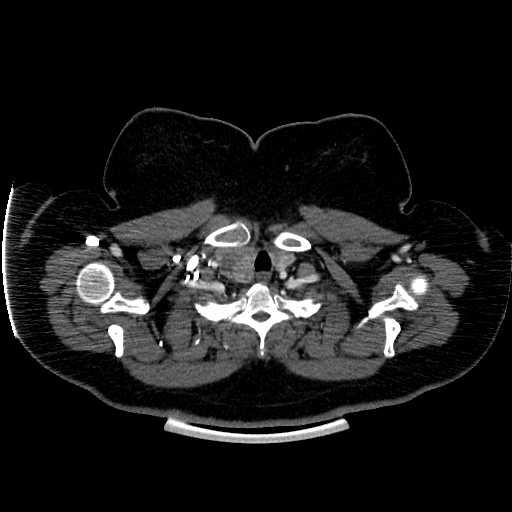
Picture 1: Axial slice of an arterial-phase CT, soft-tissue window, mean of 3 thin slices.
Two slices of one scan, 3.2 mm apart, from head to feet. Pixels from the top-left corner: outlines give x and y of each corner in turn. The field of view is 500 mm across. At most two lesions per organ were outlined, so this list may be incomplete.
Thyroid mass: 44 mm in long axis; <outline>252 247 253 271 250 281 237 281 221 273 215 254 219 248</outline>.
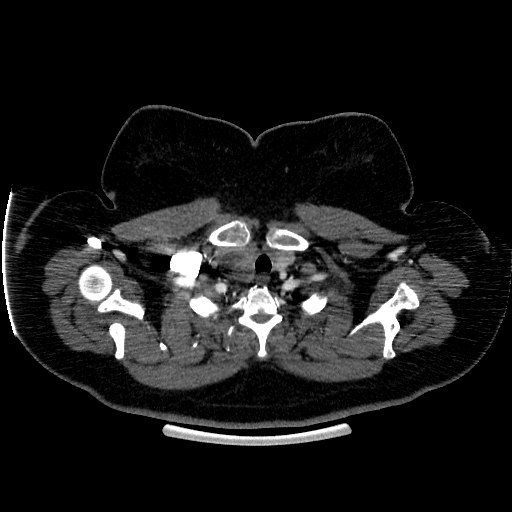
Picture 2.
The picture shows a thyroid mass, 45 × 38 mm; <outline>245 246 252 247 253 250 252 275 250 280 244 281 231 279 219 272 215 255 215 250 220 247</outline>.